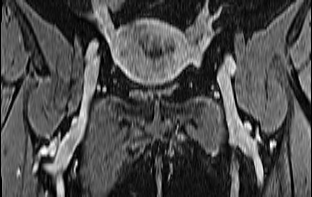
TECHNIQUE: Coronal reformat of a post-contrast fat-suppressed T1-weighted MRI.
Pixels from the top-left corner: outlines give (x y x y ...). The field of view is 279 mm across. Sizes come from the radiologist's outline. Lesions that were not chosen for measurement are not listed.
FINDINGS: The picture shows the uterus (wall and tumor together), 85 × 61 mm; outline (137 18 158 18 178 27 186 37 196 43 194 46 198 48 192 52 197 57 190 60 171 82 139 84 129 80 112 58 111 45 105 35).
IMPRESSION: Tissue diagnosis of the tumor in the uterus: endometrioid endometrial carcinoma.